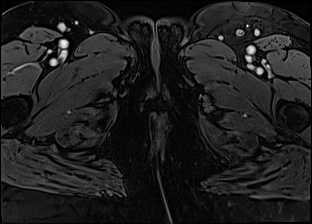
Picture 1: Post-contrast fat-suppressed T1-weighted MRI, axial slice.
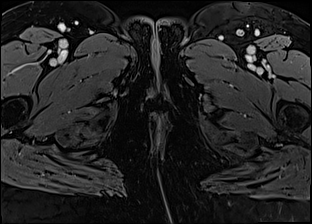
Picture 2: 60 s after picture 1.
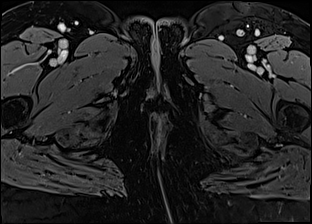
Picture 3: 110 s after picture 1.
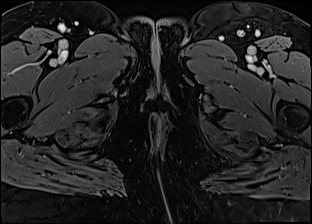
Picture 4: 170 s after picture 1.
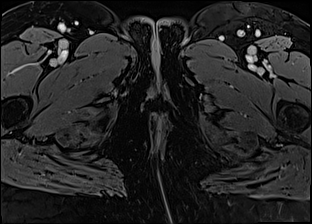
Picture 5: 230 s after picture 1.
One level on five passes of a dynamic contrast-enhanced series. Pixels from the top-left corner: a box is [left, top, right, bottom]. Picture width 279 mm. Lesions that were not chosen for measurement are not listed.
Right inguinal lymph node: 8 mm in short axis; box [58, 22, 70, 32].